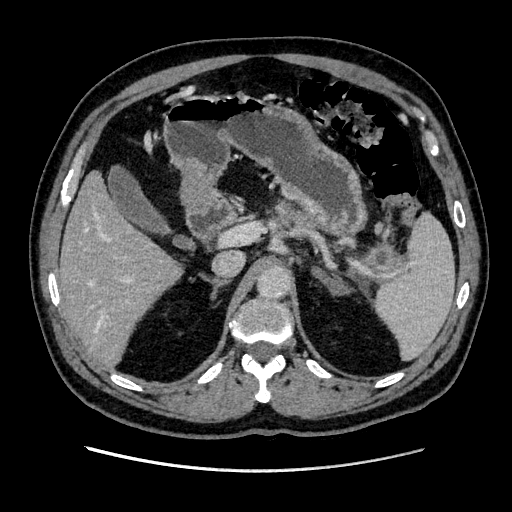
Picture 1: Axial slice of a CT, soft-tissue window (W 350, L 50).
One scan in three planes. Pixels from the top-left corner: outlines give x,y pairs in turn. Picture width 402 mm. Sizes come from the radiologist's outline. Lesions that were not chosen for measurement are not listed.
- Outlined region in the pancreas: 4.0 × 3.0 cm, about 60 HU; outline (383,243,408,253,408,272,388,283,373,284,364,278,361,272,363,258)
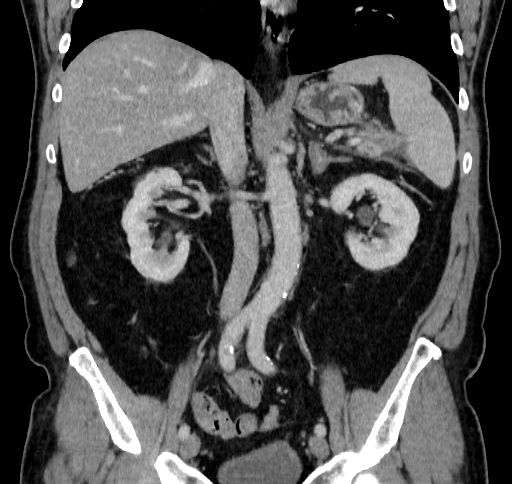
Picture 2: Coronal reformat of a CT, soft-tissue window (W 350, L 50).
- Outlined region in the pancreas: 4.0 × 1.4 cm, mean 60 HU; outline (363,132,399,132,408,137,409,144,405,149,385,149,361,139,360,136)
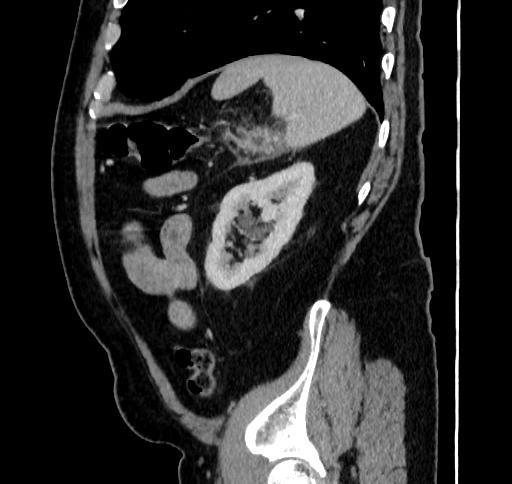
Picture 3: CT, sagittal reformat, soft-tissue window (W 350, L 50).
- Outlined region in the pancreas: 3.8 × 1.4 cm, mean 50 HU; outline (241,132,286,132,284,139,286,148,254,149,245,147,240,136)
Over the whole scan the outlined region in the pancreas measures 4.1 × 3.3 cm across and 1.4 cm from top to bottom, about 11 mL.